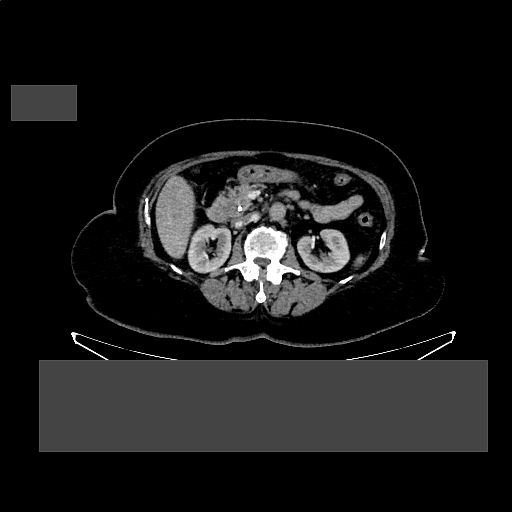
Picture 1: Axial slice of a contrast-enhanced CT, soft-tissue window, mean of 3 thin slices.
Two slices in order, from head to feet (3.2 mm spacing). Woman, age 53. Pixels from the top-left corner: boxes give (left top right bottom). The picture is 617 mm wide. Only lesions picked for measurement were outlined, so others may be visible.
- Pancreatic head mass: 3.0 × 2.1 cm; box (218 197 237 219)
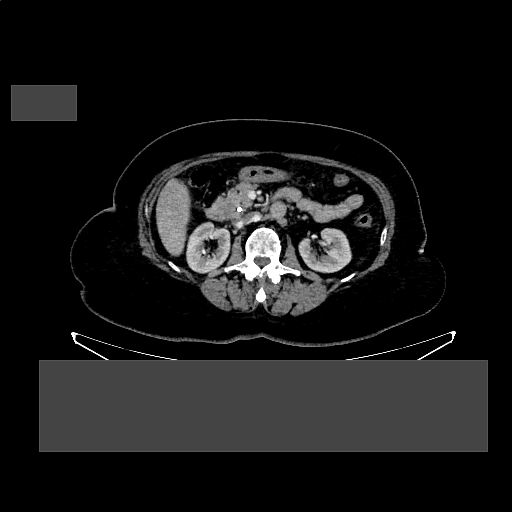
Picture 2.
- Pancreatic head mass: 2.5 × 2.1 cm; box (217 199 234 219)
The pancreatic head mass proved to be pancreatic ductal adenocarcinoma.